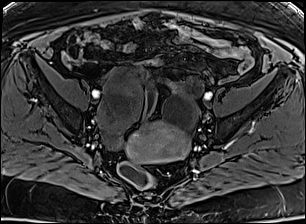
Picture 1: Axial slice of a post-contrast fat-suppressed T1-weighted MRI.
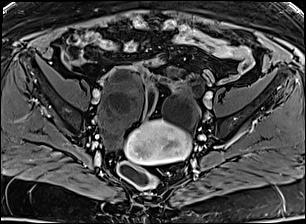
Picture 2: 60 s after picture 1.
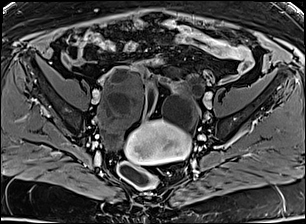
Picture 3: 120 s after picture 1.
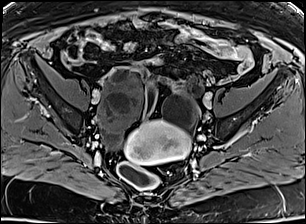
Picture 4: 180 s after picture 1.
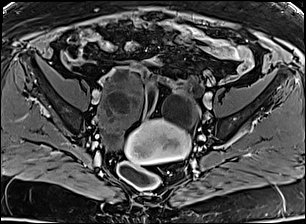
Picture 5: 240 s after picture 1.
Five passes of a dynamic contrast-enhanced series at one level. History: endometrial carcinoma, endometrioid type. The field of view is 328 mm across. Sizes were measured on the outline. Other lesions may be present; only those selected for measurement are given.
FINDINGS:
1. The picture shows a right ovarian mass, 91 × 46 mm.
2. Tumor in the uterus: 60 × 28 mm.
3. A left ovarian lesion is seen (58 × 38 mm).